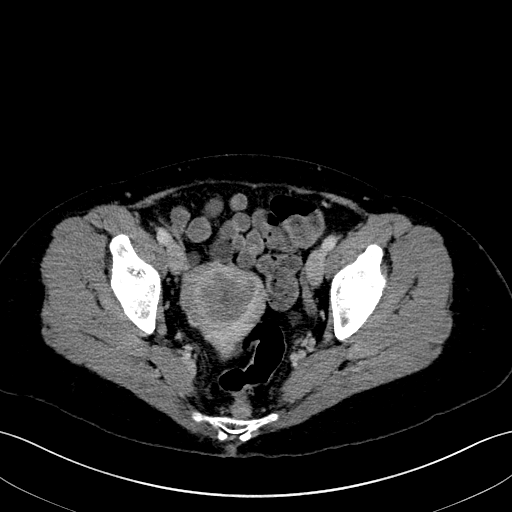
Axial slice of a contrast-enhanced CT, soft-tissue window (W 300, L 70).
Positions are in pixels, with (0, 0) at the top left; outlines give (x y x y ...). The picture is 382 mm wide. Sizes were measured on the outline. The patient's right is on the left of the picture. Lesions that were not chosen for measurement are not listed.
Uterus with the tumor inside it: 88 × 63 mm, averaging 75 HU; outline (218 242 230 243 232 249 231 264 253 272 262 281 264 289 262 311 236 343 233 355 228 359 223 359 218 350 205 341 191 325 180 297 182 277 191 268 187 259 188 254 197 252 200 256 200 262 208 263 210 247).
Pathology of the tumor in the uterus: endometrioid endometrial carcinoma.